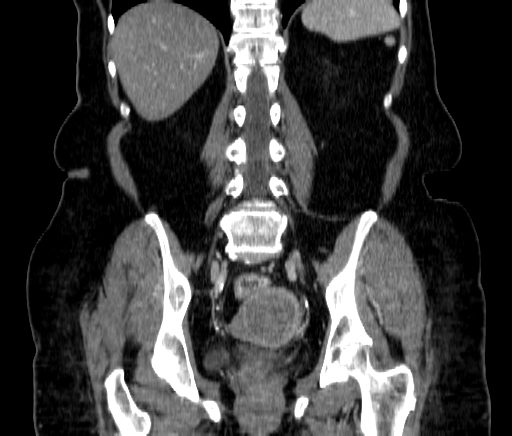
Contrast-enhanced CT, coronal reformat, soft-tissue window (W 400, L 90).
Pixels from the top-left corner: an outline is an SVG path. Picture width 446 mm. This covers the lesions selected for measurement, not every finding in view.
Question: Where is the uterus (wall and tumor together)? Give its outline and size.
Answer: Outline M266 287H281L294 295L299 308V331L283 346H261L236 337L228 325L237 315L248 293Z, 64 × 54 mm.
Pathology of the tumor in the uterus: endometrioid endometrial carcinoma.